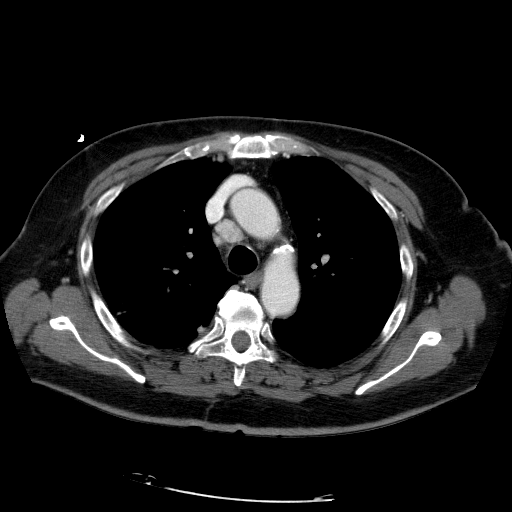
Picture 1: Axial slice of a contrast-enhanced CT through the chest, soft-tissue window, mean of 3 thin slices.
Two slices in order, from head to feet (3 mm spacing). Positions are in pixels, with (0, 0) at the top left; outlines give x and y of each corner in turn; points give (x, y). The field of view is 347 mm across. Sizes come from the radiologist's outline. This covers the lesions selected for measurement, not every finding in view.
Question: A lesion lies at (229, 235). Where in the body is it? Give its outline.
Answer: Mediastinal lymph node, 2.1 × 1.9 cm; <outline>223 219 227 219 233 222 240 227 243 237 241 240 236 242 222 242 219 245 215 245 213 239 213 230 216 223 219 220</outline>.
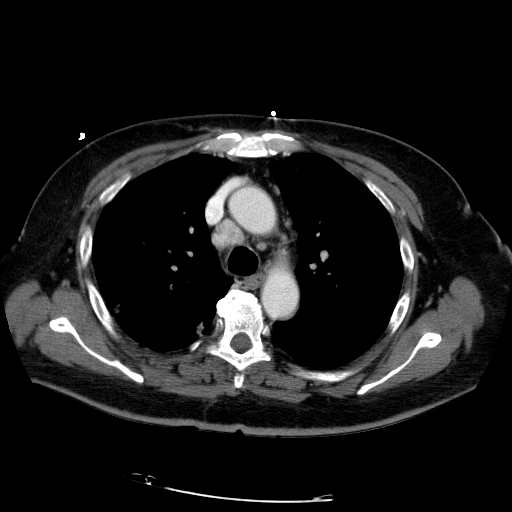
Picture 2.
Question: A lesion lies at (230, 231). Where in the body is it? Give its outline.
Answer: Mediastinal lymph node, 2.2 × 2.2 cm; <outline>224 219 229 219 241 229 243 234 243 241 222 248 217 248 212 241 213 229 216 224</outline>.